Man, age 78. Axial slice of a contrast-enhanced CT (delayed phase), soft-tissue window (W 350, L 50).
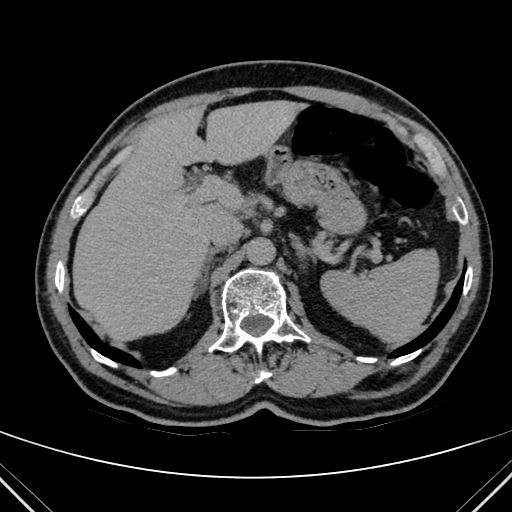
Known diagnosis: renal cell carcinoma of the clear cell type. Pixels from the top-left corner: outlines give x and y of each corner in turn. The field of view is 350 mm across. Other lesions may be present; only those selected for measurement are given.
- Lesion in the right adrenal gland: 18 × 8 mm, mean 5 HU; <outline>201 275 204 279 205 288 204 292 196 299 194 299 193 297 194 284 197 276</outline>